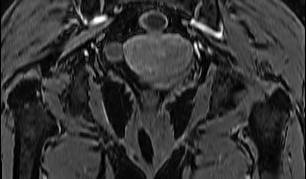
Post-contrast fat-suppressed T1-weighted MRI, coronal reformat.
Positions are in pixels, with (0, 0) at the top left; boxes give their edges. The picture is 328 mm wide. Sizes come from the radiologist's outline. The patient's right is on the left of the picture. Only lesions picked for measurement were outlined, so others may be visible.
Outer part of the right ovarian mass: 2.2 × 2.1 cm; box (left=104, top=43, right=122, bottom=61). Uterine tumor: 6.7 × 3.9 cm; box (left=127, top=37, right=189, bottom=75).
The uterine tumor proved to be endometrial carcinoma, endometrioid type.